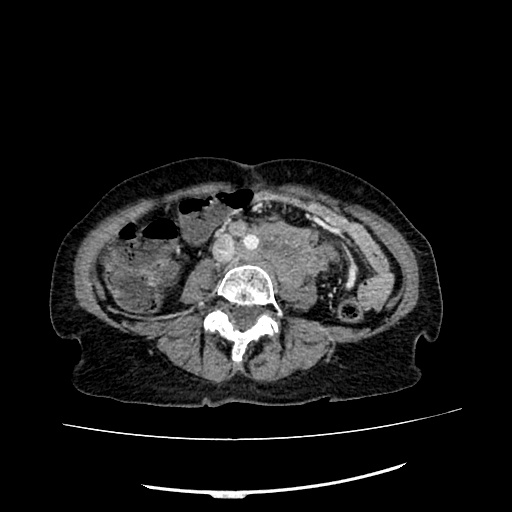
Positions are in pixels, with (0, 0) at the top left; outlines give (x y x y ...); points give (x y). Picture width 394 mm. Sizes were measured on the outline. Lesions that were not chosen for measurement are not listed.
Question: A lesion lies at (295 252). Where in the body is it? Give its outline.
Answer: Retroperitoneal mass, 80 × 46 mm; outline (277 222 306 230 312 248 328 246 339 252 339 258 329 261 329 268 308 276 300 287 295 287 285 281 277 281 269 262 249 260 240 256 237 246 239 242 248 250 256 248 260 240 249 231 259 224).
Axial slice of a contrast-enhanced CT, soft-tissue window.